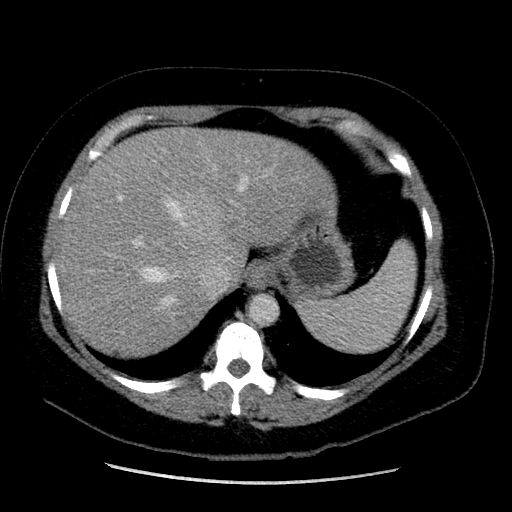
Picture 1: Axial slice of a contrast-enhanced CT, soft-tissue window (W 300, L 70).
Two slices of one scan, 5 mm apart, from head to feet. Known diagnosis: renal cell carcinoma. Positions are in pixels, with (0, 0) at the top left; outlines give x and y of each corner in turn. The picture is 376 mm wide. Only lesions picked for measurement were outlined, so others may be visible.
- Mass in the liver: 32 × 29 mm, mean 100 HU; <outline>199 192 211 192 218 199 221 214 221 224 216 231 199 230 189 227 184 221 185 208 191 196</outline>
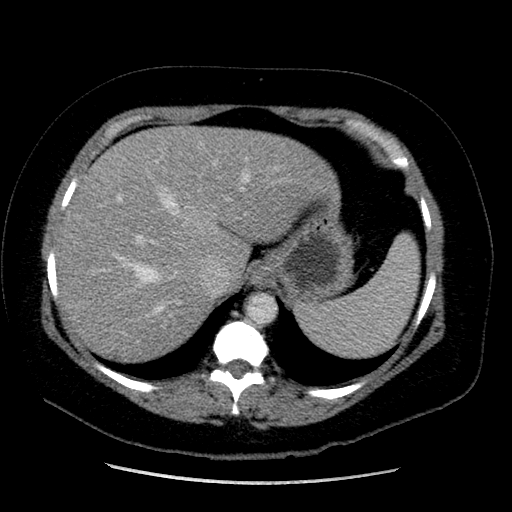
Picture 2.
- Mass in the liver: 28 × 22 mm, averaging 100 HU; <outline>195 205 212 206 216 218 217 228 210 233 200 233 193 230 183 219 184 209</outline>